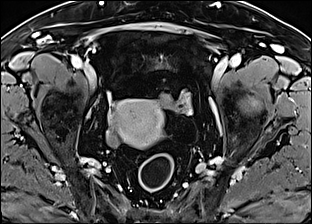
Picture 1: Post-contrast fat-suppressed T1-weighted MRI, oblique axial slice.
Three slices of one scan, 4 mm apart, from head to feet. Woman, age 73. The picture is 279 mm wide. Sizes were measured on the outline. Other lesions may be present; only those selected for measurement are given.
FINDINGS: A uterine tumor is seen (30 × 29 mm).
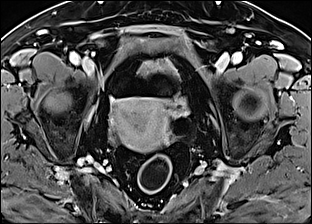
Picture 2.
FINDINGS: A uterine tumor is seen (42 mm in long axis).
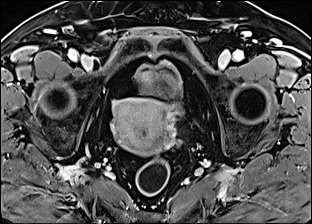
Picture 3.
FINDINGS: Uterine tumor: 44 mm in long axis.
IMPRESSION: The uterine tumor proved to be endometrioid adenocarcinoma of the endometrium.